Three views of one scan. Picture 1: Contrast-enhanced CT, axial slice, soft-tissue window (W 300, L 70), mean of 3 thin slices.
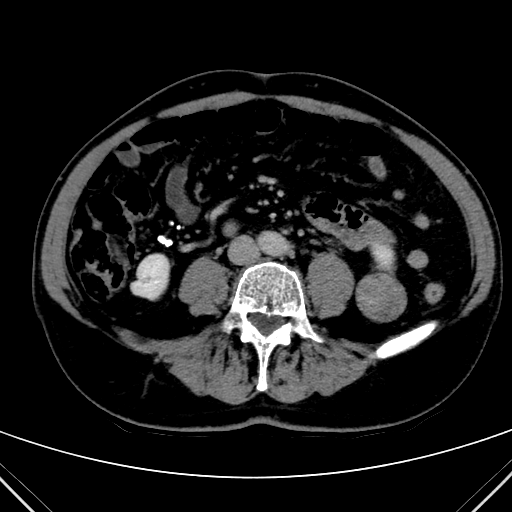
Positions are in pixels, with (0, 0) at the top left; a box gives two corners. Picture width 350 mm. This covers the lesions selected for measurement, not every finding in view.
[{"finding": "tumor in the left kidney", "details": "38 mm in long axis, mean 60 HU", "box": "x1=355 y1=272 x2=406 y2=322"}]
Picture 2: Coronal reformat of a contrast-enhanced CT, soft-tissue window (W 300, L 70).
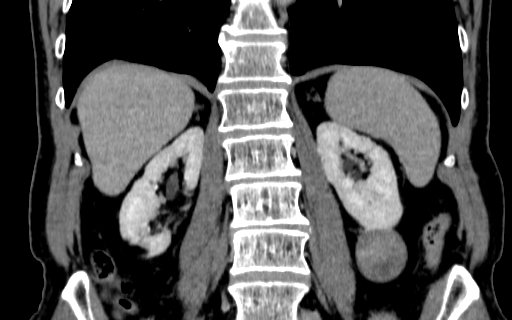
[{"finding": "edge of the lesion in the right adrenal gland", "details": "6 × 3 mm", "box": "x1=194 y1=105 x2=202 y2=110"}, {"finding": "tumor in the left kidney", "details": "40 × 36 mm, mean 60 HU", "box": "x1=355 y1=228 x2=406 y2=282"}]
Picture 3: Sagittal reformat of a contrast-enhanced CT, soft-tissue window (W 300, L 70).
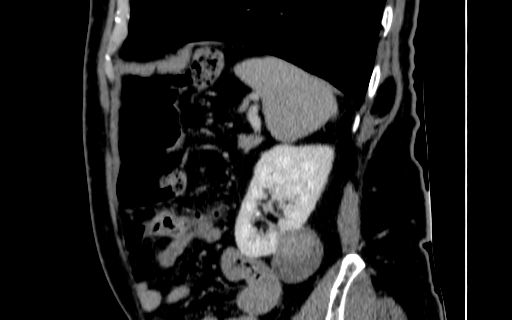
[{"finding": "tumor in the left kidney", "details": "42 × 32 mm, averaging 55 HU", "box": "x1=271 y1=226 x2=322 y2=282"}]
In three dimensions the tumor in the left kidney is 38 × 34 × 39 mm (long axis, short axis, height), with a volume near 25 mL. Pathologic stage pT1b, which fits its size.
The tumor in the left kidney proved to be clear cell renal cell carcinoma.